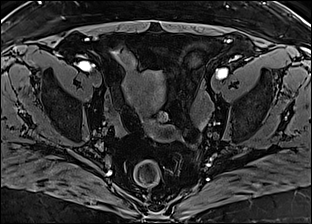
Picture 1: Axial slice of a fat-suppressed T1-weighted MRI.
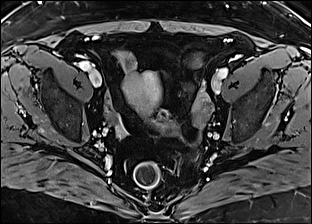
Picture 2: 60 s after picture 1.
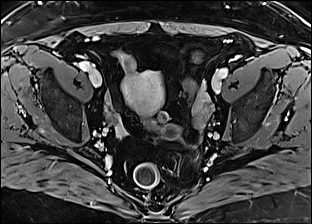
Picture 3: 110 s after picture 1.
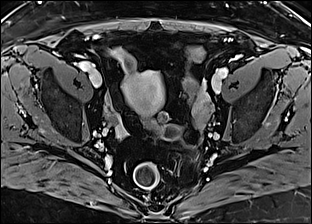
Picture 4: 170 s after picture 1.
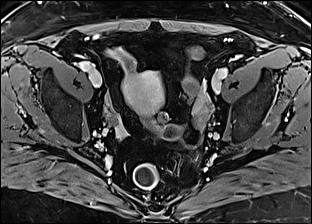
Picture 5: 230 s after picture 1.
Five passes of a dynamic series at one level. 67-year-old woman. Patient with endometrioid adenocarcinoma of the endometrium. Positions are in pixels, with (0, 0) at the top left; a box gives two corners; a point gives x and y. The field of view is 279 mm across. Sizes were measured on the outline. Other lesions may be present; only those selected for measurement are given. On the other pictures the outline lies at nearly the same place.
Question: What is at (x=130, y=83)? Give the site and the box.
Answer: Uterus with the tumor inside it, 4.2 × 3.8 cm; box x1=121 y1=70 x2=163 y2=115.
Compared with picture 1, the uterus with the tumor inside it has a signal of 1.7× on picture 2, 1.9× on picture 3, 1.9× on picture 4 and 1.9× on picture 5.